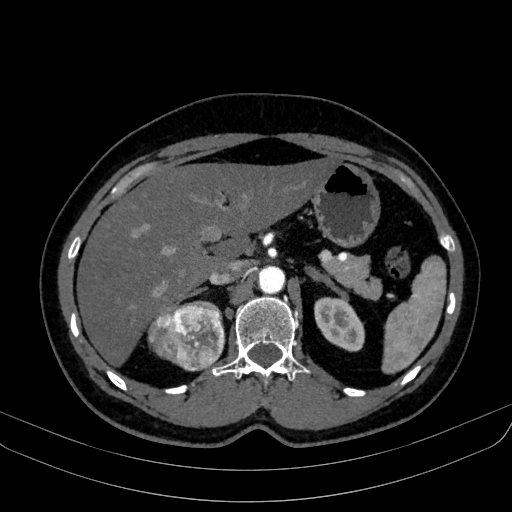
Picture 1: Arterial-phase CT, axial slice, soft-tissue window (W 400, L 90).
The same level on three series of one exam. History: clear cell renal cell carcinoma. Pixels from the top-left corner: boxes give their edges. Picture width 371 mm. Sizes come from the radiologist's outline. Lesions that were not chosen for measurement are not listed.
- Tumor in the right kidney: 49 × 44 mm, averaging 130 HU; box (left=164, top=304, right=224, bottom=370)
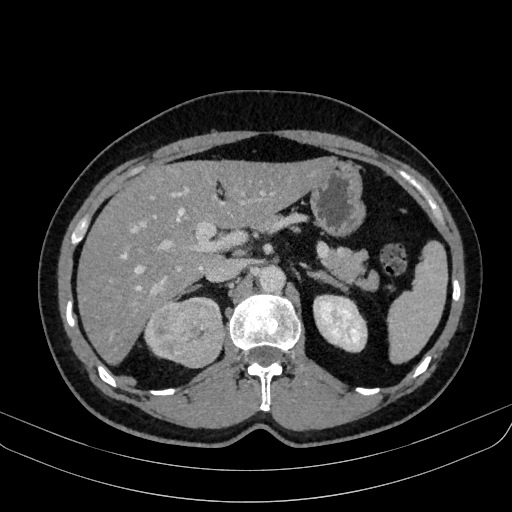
Picture 2: Axial slice of a venous-phase CT, soft-tissue window (W 350, L 50).
- Tumor in the right kidney: 47 mm in long axis, averaging 95 HU; box (left=169, top=304, right=223, bottom=367)
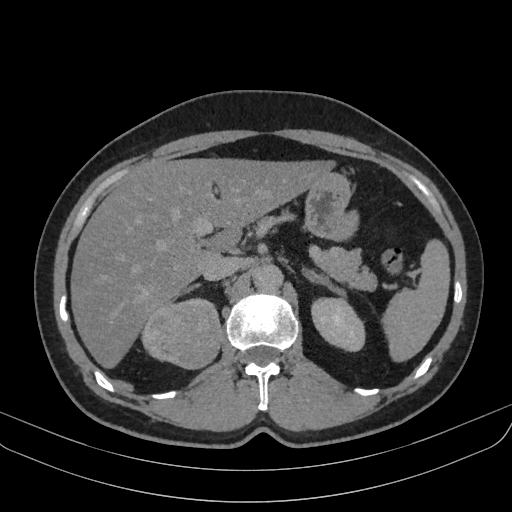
Picture 3: Contrast-enhanced CT (delayed phase), axial slice, soft-tissue window (W 400, L 50).
- Tumor in the right kidney: 49 × 45 mm, about 65 HU; box (left=161, top=303, right=220, bottom=368)
Mean attenuation of the tumor in the right kidney: 130 HU on picture 1 (arterial phase), 95 HU on picture 2 (venous phase) and 65 HU on picture 3 (delayed phase).